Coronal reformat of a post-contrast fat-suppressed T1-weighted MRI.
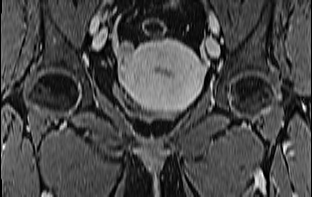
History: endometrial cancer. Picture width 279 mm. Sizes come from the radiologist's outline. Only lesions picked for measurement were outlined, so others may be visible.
The picture shows the tumor-bearing uterus, 80 mm in long axis.